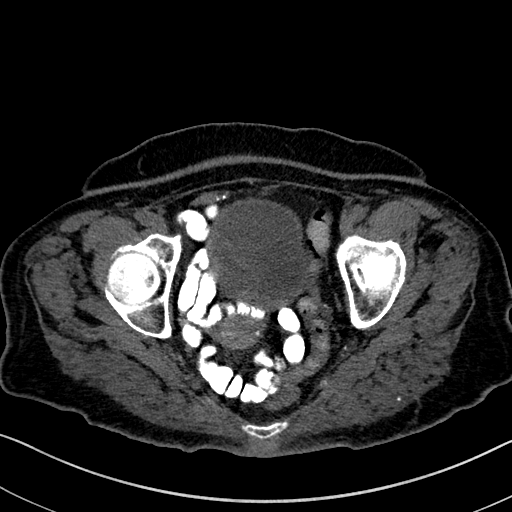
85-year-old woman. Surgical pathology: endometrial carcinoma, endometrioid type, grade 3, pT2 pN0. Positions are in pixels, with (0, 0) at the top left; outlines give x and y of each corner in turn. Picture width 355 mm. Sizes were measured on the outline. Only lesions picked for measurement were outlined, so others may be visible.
- Uterus with the tumor inside it: 4.1 cm in long axis; <outline>235 317 261 321 265 325 262 337 251 347 240 350 226 348 211 338 207 329</outline>
CT, axial slice, soft-tissue window (W 450, L 110).